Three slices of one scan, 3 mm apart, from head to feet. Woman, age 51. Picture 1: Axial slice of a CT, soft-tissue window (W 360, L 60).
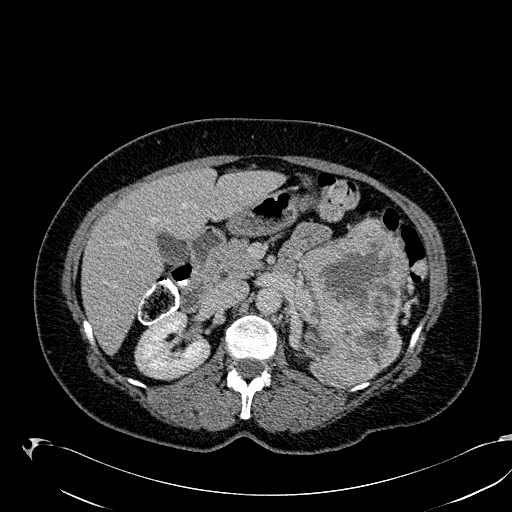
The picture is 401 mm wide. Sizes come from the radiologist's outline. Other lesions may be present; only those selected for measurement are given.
FINDINGS:
1. The picture shows a tumor thrombus in the left renal vein, 5.6 × 1.3 cm, averaging 115 HU.
2. The picture shows a left renal mass, 13.1 × 8.2 cm, mean 75 HU.
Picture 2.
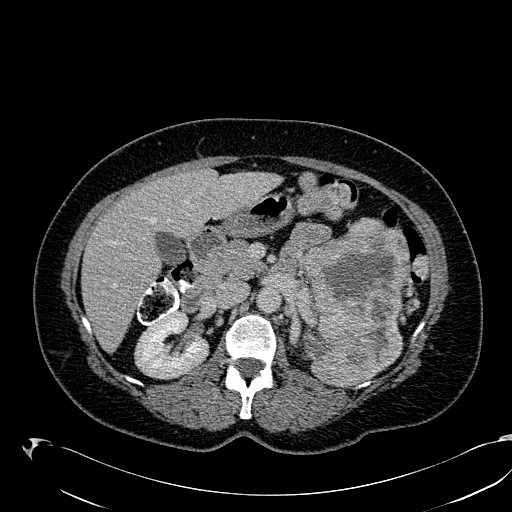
FINDINGS:
1. A tumor thrombus in the left renal vein is seen (5.3 cm in long axis, about 115 HU).
2. Left renal mass: 13.1 × 8.2 cm, mean 75 HU.
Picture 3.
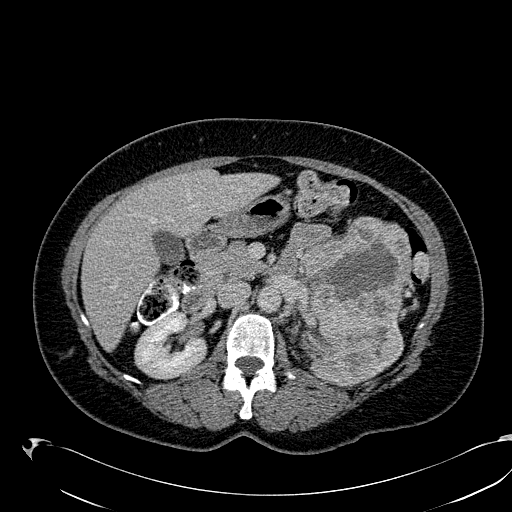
FINDINGS:
1. Tumor thrombus in the left renal vein: 5.1 cm in long axis, mean 105 HU.
2. A left renal mass is seen (13.2 × 8.3 cm, averaging 75 HU).
IMPRESSION: Tissue diagnosis of the left renal mass: clear cell RCC.